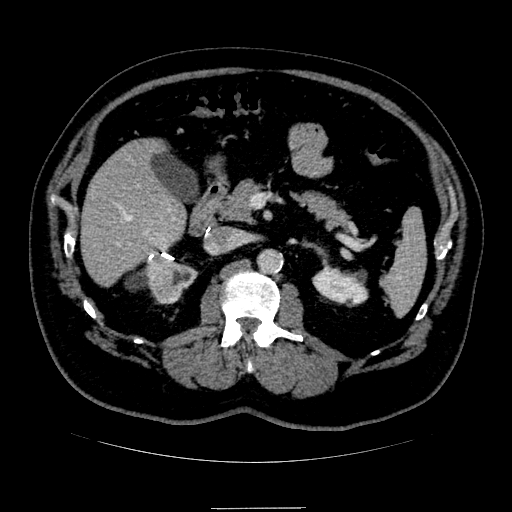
Picture 1: Axial slice of a contrast-enhanced CT, soft-tissue window (W 300, L 70).
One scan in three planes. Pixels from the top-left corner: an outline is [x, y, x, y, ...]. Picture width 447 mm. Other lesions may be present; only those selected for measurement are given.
A mass in the right kidney is seen (2.4 cm in long axis, about 5 HU); outline [138, 269, 146, 271, 148, 276, 148, 283, 143, 290, 132, 292, 125, 289, 124, 279, 127, 273]. Region outlined for the mass in the right kidney: outline [155, 262, 164, 262, 172, 270, 172, 293, 168, 297, 160, 295, 151, 285, 149, 270, 150, 265].
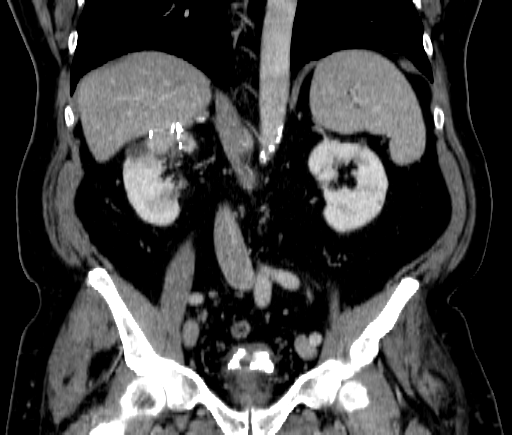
Picture 2: Coronal reformat of a contrast-enhanced CT, soft-tissue window (W 300, L 70).
The picture shows a mass in the right kidney, 2.1 × 1.7 cm, averaging 25 HU; outline [134, 140, 142, 140, 147, 145, 149, 153, 144, 159, 135, 159, 125, 153, 127, 143]. Region outlined for the mass in the right kidney: outline [161, 132, 166, 132, 173, 138, 170, 144, 170, 150, 160, 156, 156, 156, 148, 145, 149, 140, 155, 135].
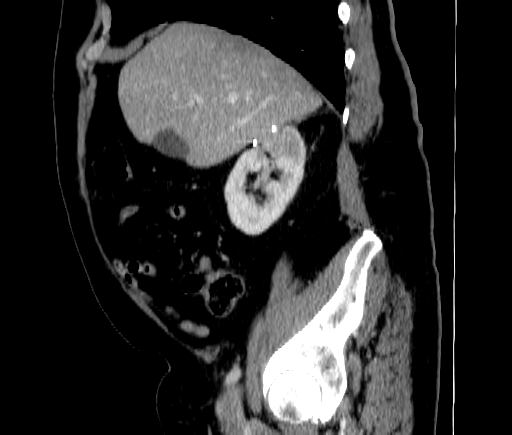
Picture 3: Sagittal reformat of a contrast-enhanced CT, soft-tissue window (W 300, L 70).
The region outlined for the mass in the right kidney is seen; outline [286, 126, 293, 126, 298, 133, 295, 147, 287, 151, 283, 159, 274, 159, 265, 151, 262, 144, 262, 138, 270, 132, 280, 132].
Pathology of the mass in the right kidney: renal cell carcinoma of the clear cell type.